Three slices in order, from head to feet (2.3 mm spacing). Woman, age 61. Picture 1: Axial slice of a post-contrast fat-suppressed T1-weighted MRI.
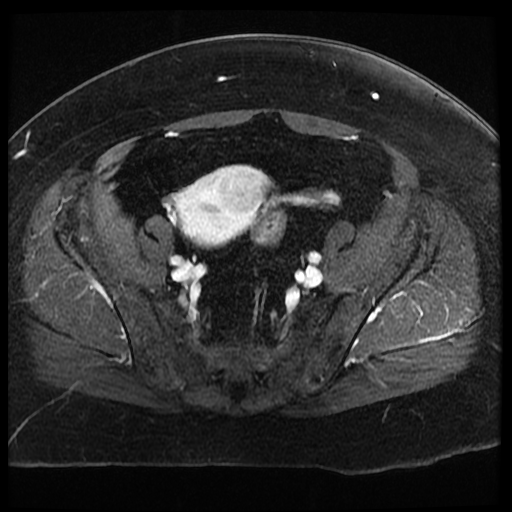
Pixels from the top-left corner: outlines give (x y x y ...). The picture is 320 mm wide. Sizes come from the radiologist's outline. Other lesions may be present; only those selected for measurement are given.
The picture shows a lesion in the uterus, 1.5 cm in long axis; outline (205 201 214 203 221 207 222 212 220 216 216 217 207 215 202 212 200 209 200 204). The picture shows an endometrial mass, 3.4 × 3.0 cm; outline (235 169 255 171 263 179 261 197 254 210 246 215 228 214 213 196 215 183 225 173).
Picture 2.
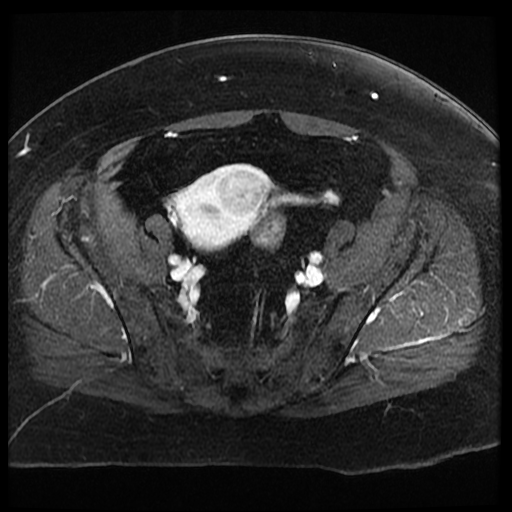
The picture shows a lesion in the uterus, 1.6 × 1.0 cm; outline (208 201 218 206 221 210 221 217 219 219 214 220 204 217 199 209 200 202). An endometrial mass is seen (3.4 × 3.1 cm); outline (252 169 258 171 266 181 264 195 258 208 251 216 241 218 231 217 226 215 214 193 213 184 220 176 232 170).
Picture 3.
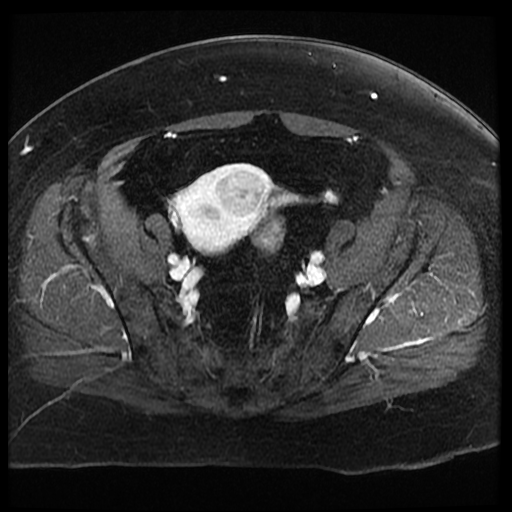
Lesion in the uterus: 1.4 × 0.9 cm; outline (205 204 209 204 216 206 220 211 221 214 220 219 218 220 211 220 206 218 201 211 201 206). An endometrial mass is seen (3.4 × 3.1 cm); outline (238 169 253 170 265 182 264 196 261 203 247 217 234 218 225 215 212 194 214 182 225 172).
The endometrial mass proved to be endometrioid endometrial carcinoma.